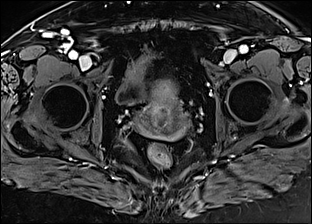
Post-contrast fat-suppressed T1-weighted MRI, axial slice.
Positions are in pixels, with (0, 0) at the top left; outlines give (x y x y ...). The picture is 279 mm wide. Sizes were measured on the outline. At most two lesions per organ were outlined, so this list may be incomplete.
The outer part of the uterus is seen (50 × 23 mm); outline (166 77 174 80 177 91 169 125 164 131 157 131 151 124 152 86 156 79).